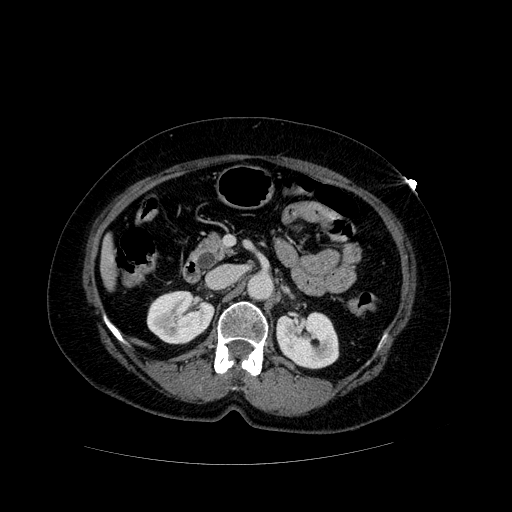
TECHNIQUE: Contrast-enhanced CT (venous phase), axial slice, soft-tissue window (W 400, L 90).
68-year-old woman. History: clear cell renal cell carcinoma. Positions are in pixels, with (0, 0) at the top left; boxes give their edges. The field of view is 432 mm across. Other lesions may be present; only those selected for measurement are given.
FINDINGS: The picture shows the outer part of the right renal mass, 7 mm in long axis; box (left=170, top=329, right=177, bottom=336).